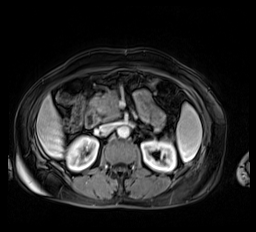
Picture 1: Post-contrast fat-suppressed T1-weighted MRI, axial slice.
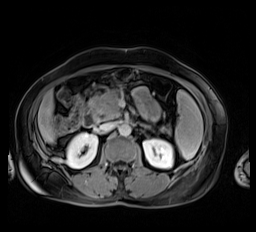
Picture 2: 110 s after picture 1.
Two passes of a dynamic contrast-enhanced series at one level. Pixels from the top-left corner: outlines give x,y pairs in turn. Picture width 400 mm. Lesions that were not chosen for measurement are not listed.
FINDINGS: The picture shows a pancreatic mass, 4.7 cm in long axis; outline (109,90,117,92,117,104,119,107,119,114,111,119,106,119,105,115,99,112,93,103,95,98).